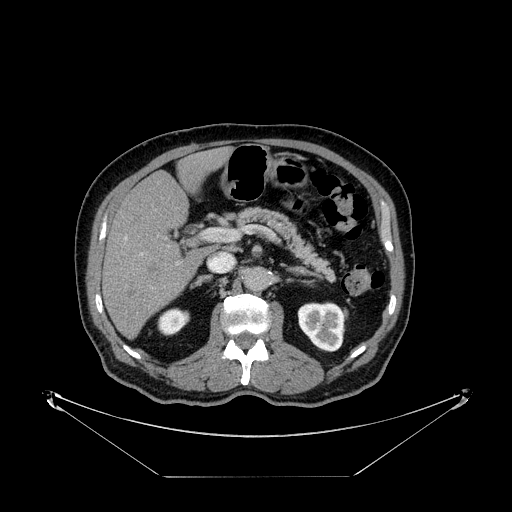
Axial slice of a contrast-enhanced CT, soft-tissue window (W 350, L 50), mean of 5 thin slices.
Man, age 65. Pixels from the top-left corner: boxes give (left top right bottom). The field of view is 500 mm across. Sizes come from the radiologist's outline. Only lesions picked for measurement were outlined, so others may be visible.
[{"finding": "portal lymph node", "details": "1.5 × 1.0 cm, mean 75 HU", "box": "(185 238 199 247)"}]